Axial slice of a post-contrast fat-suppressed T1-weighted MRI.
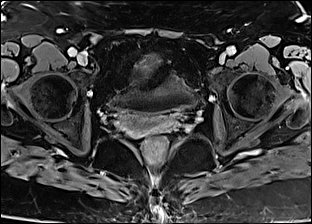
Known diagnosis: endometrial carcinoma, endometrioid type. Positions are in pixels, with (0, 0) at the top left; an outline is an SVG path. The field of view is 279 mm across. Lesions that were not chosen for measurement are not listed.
- Edge of the uterus: 39 × 18 mm; outline M151 52L159 54L162 58V62L159 67L153 72L148 80L137 88H130L129 85V80L133 74L134 67L136 62L146 53Z